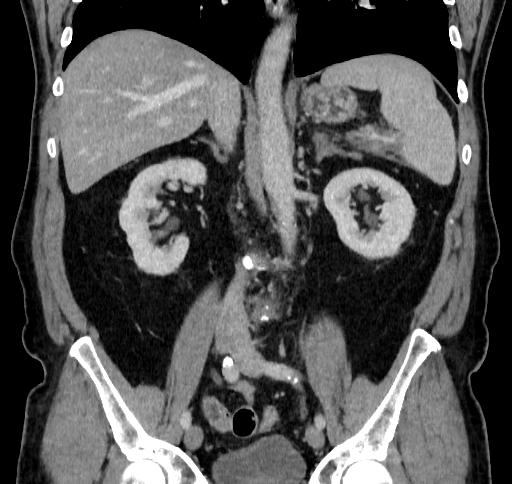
Coronal reformat of a CT, soft-tissue window.
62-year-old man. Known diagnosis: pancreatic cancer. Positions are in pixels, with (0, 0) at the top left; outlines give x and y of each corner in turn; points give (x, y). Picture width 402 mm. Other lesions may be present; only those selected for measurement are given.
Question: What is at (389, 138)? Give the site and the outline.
Answer: Outlined region in the pancreas, 33 × 14 mm; <outline>363 132 397 132 403 137 404 141 402 147 400 149 380 149 377 146 363 139</outline>.